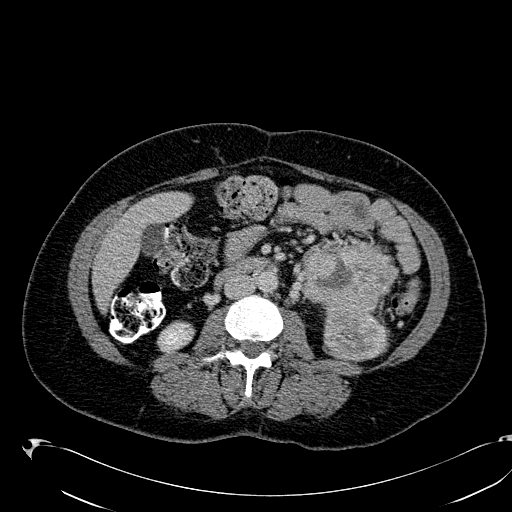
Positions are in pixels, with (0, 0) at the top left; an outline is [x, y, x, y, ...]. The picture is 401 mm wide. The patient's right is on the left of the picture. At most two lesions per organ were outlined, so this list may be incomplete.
[{"finding": "left renal mass", "details": "95 mm in long axis", "outline": "[366, 243, 379, 248, 393, 262, 397, 272, 395, 280, 380, 297, 372, 313, 387, 332, 386, 344, 376, 356, 371, 358, 365, 355, 363, 341, 353, 322, 340, 311, 307, 298, 304, 288, 306, 263, 313, 253]"}]
Pathology of the left renal mass: clear cell RCC.
Axial slice of a CT, soft-tissue window.